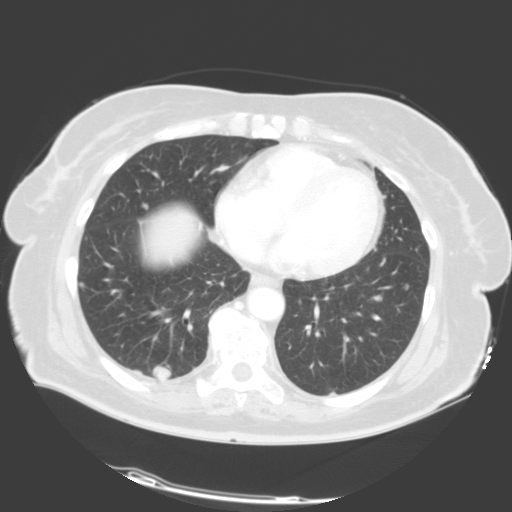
Picture 1: CT, axial slice through the chest, lung window (W 1500, L −600), mean of 3 thin slices.
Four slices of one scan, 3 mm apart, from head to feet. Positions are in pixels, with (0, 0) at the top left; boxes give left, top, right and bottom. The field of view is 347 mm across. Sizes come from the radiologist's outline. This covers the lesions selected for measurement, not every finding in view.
FINDINGS: Right pulmonary lesion: 1.3 × 0.9 cm; <box>153 366 171 380</box>.
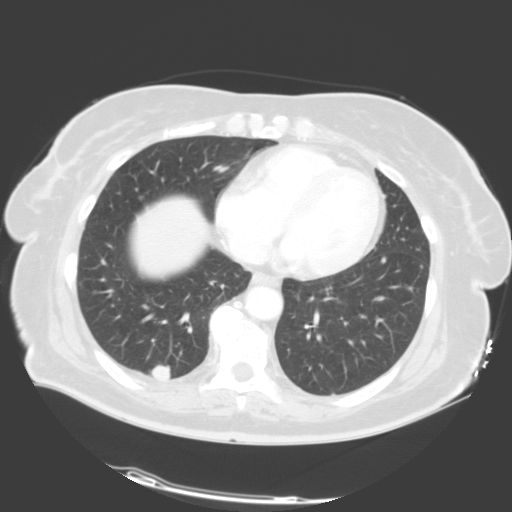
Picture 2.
FINDINGS: The picture shows a right pulmonary lesion, 1.3 × 1.1 cm; <box>152 365 170 380</box>.
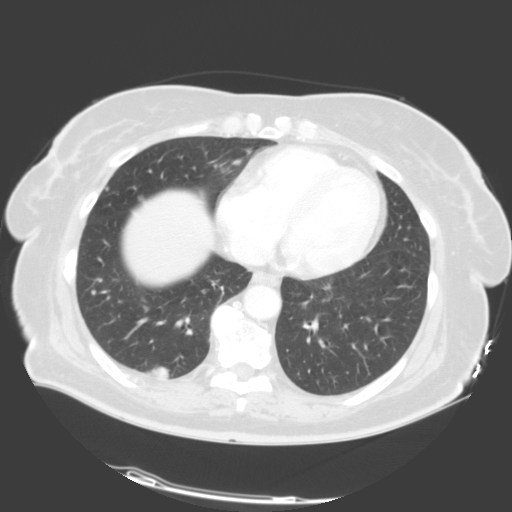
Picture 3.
FINDINGS: The picture shows a right pulmonary lesion, 1.1 cm in long axis; <box>152 367 167 379</box>.
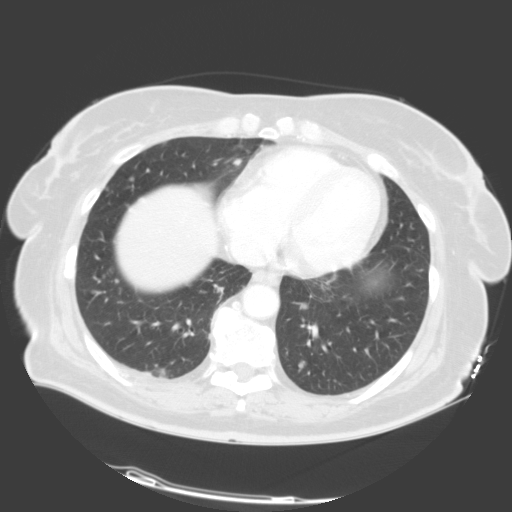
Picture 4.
FINDINGS: The edge of the right pulmonary lesion is seen (0.7 × 0.6 cm); <box>156 368 165 376</box>.